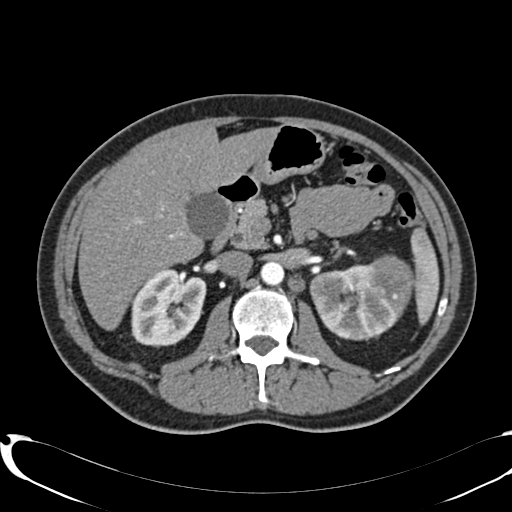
Axial slice of a contrast-enhanced CT (arterial phase), soft-tissue window (W 400, L 40), mean of 3 thin slices.
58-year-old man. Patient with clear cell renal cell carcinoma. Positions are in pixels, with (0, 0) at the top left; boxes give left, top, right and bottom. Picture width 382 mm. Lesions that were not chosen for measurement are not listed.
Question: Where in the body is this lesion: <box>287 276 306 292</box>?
Answer: Retroperitoneal lymph node, 13 mm in short axis, about 45 HU.
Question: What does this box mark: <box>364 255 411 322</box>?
Answer: Outer part of the outlined region in the left kidney, 51 mm in long axis.